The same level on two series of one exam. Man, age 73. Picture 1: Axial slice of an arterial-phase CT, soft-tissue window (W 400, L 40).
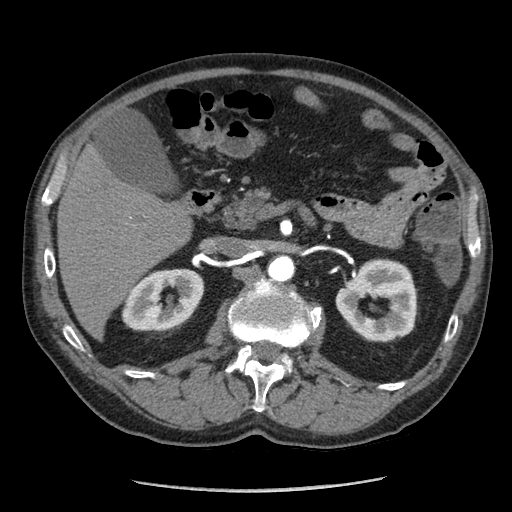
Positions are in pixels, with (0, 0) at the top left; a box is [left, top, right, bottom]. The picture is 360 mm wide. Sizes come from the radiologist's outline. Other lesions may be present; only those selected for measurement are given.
[{"finding": "mass in the pancreas", "details": "2.5 × 1.9 cm, mean 15 HU", "box": "[224, 203, 256, 229]"}]
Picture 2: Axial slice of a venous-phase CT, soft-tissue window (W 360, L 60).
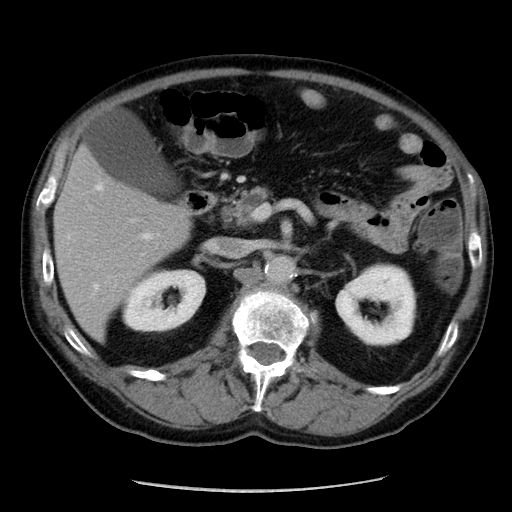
[{"finding": "mass in the pancreas", "details": "2.5 cm in long axis, mean 45 HU", "box": "[221, 203, 253, 226]"}]
The mass in the pancreas measures 15 HU on picture 1 (arterial phase) and 45 HU on picture 2 (venous phase).
Tissue diagnosis of the mass in the pancreas: ductal adenocarcinoma of the pancreas.